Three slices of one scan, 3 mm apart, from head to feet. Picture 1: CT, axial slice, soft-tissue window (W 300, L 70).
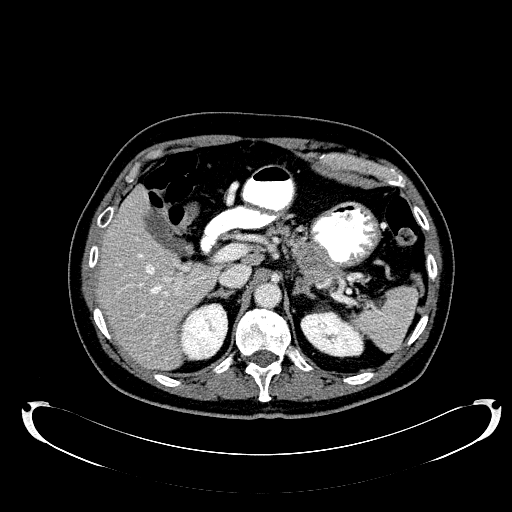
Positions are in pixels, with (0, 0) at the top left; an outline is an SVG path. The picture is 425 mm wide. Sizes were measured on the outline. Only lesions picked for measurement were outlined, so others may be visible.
The picture shows a mass in the pancreas, 42 × 26 mm, about 85 HU; outline M298 243H308L329 259L334 269V276L318 281L305 280L294 254V247Z.
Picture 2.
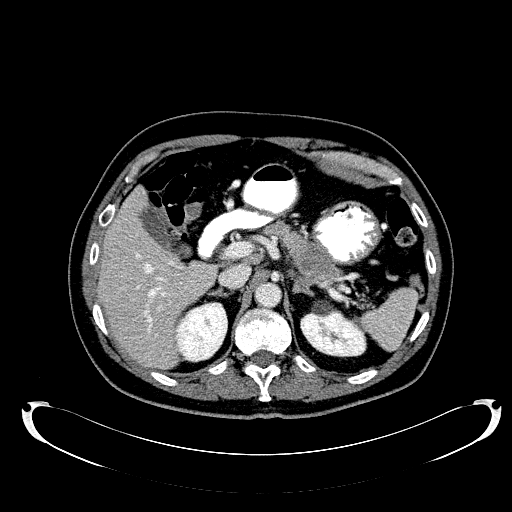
A mass in the pancreas is seen (44 × 28 mm, averaging 80 HU); outline M305 240L313 242L323 250L336 265L338 271V277L320 282H309L302 277L294 261V249L295 246L299 241Z.
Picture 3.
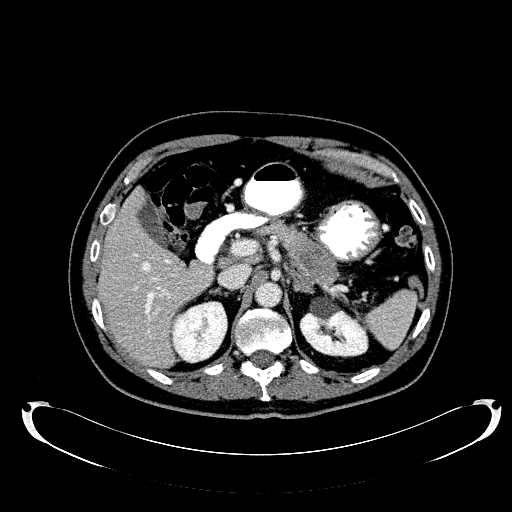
A mass in the pancreas is seen (47 × 29 mm, mean 80 HU); outline M307 238L323 246L330 253L335 262L337 271L336 279L332 283L324 284L311 282L304 278L293 250V244L296 239Z.
Tissue diagnosis of the mass in the pancreas: ductal adenocarcinoma of the pancreas.